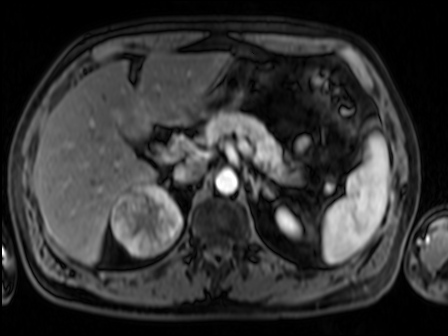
Picture 1: Post-contrast fat-suppressed T1-weighted MRI, axial slice. 400 mm wide.
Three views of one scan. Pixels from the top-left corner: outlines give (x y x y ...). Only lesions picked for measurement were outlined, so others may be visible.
- Mass in the right kidney: 6.7 × 6.4 cm; outline (149 183 163 187 176 201 181 217 181 228 176 240 167 250 142 257 132 254 118 241 111 227 110 215 113 202 120 193 129 187)
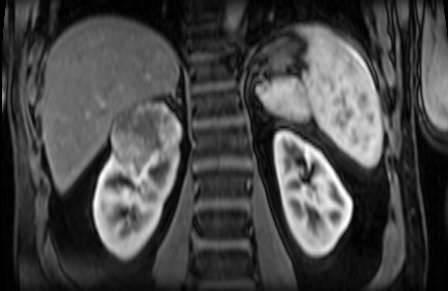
Picture 2: Coronal reformat of a post-contrast fat-suppressed T1-weighted MRI. 400 mm wide.
- Mass in the right kidney: 6.6 × 5.6 cm; outline (140 101 163 101 177 115 181 127 179 142 156 158 141 164 126 164 120 161 109 138 115 115 131 108)
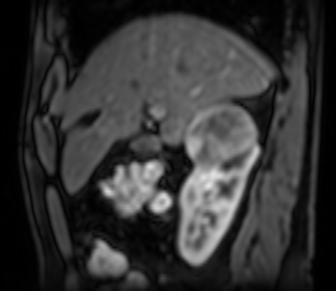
Picture 3: Post-contrast fat-suppressed T1-weighted MRI, sagittal reformat. 300 mm wide.
- Mass in the right kidney: 6.8 × 5.7 cm; outline (215 101 239 104 250 115 255 126 255 144 208 167 197 167 184 146 184 132 192 115)
In three dimensions the mass in the right kidney is 6.7 × 6.4 cm across and 6.0 cm from top to bottom, with a volume near 120 mL. Its size fits the recorded stage, pT1b.
The mass in the right kidney proved to be clear cell renal cell carcinoma.